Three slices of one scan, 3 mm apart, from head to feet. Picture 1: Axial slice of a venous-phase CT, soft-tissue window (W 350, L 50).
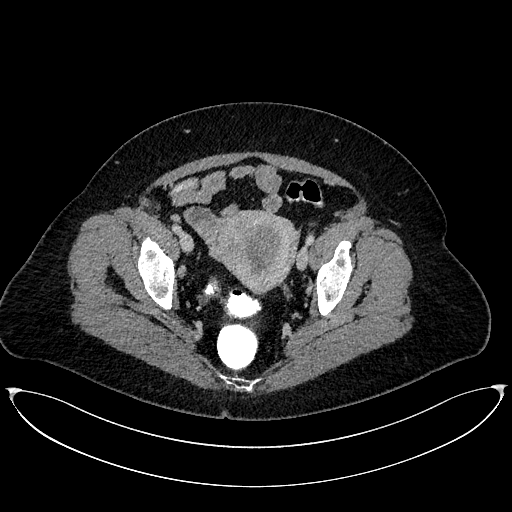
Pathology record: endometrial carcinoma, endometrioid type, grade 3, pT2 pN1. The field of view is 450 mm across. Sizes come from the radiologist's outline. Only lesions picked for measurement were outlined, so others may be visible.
- Uterus with the tumor inside it: 75 × 74 mm, mean 85 HU
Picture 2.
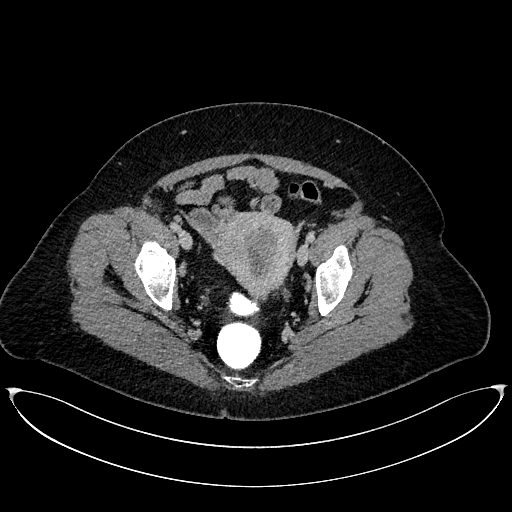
- Uterus with the tumor inside it: 80 mm in long axis, about 85 HU
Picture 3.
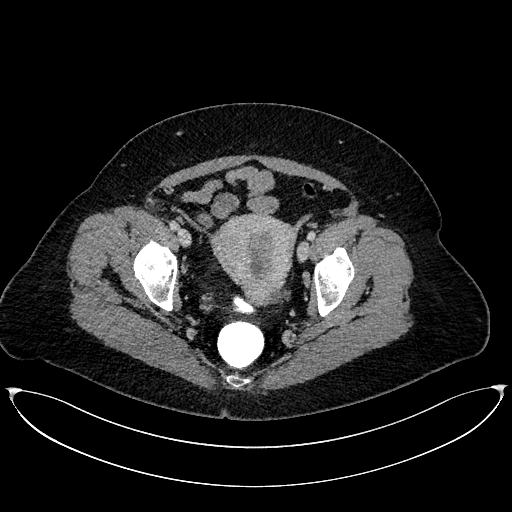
- Uterus with the tumor inside it: 83 × 71 mm, averaging 85 HU